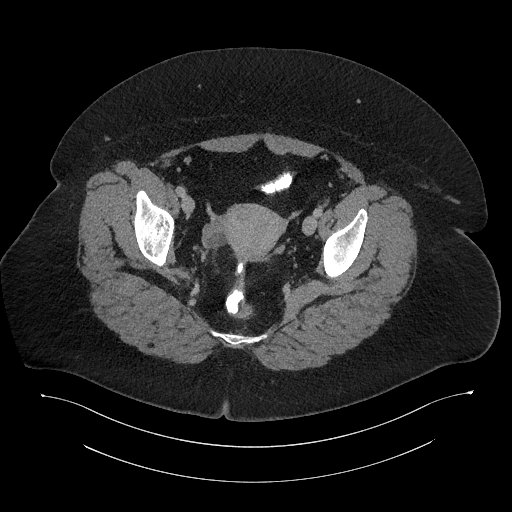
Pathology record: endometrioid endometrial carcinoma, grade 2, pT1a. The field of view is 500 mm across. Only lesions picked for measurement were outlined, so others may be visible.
- Tumor-bearing uterus: 6.4 × 5.7 cm, averaging 65 HU
Venous-phase CT, axial slice, soft-tissue window (W 400, L 50).